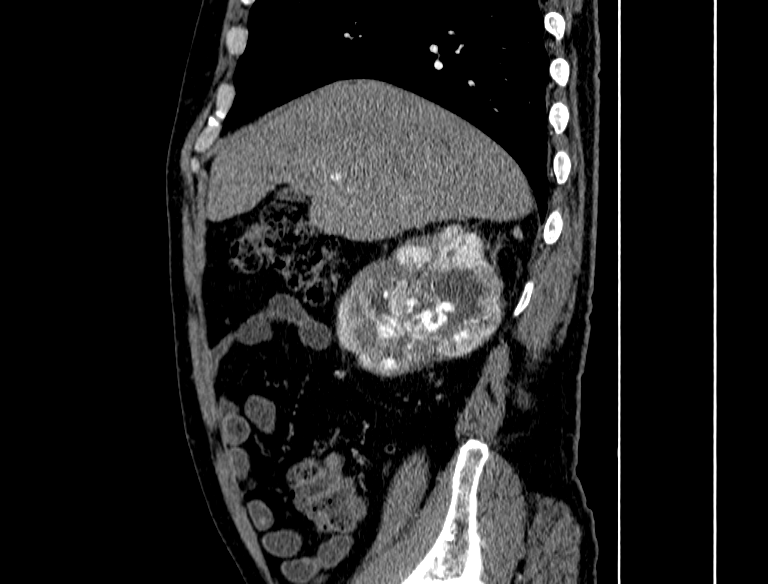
Contrast-enhanced CT (arterial phase), sagittal reformat, soft-tissue window (W 300, L 70).
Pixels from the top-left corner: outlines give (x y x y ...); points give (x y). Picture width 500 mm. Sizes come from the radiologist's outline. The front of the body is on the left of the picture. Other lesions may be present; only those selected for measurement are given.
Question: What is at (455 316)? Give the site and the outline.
Answer: Outlined region in the right kidney, 11.3 × 9.2 cm, averaging 80 HU; outline (454 223 476 232 488 243 486 256 491 262 496 264 502 281 501 313 498 325 487 340 466 354 449 360 436 360 399 377 380 377 369 362 370 350 362 330 358 323 343 312 342 298 345 289 360 269 382 255 392 253 399 243 408 238 435 232 442 226).